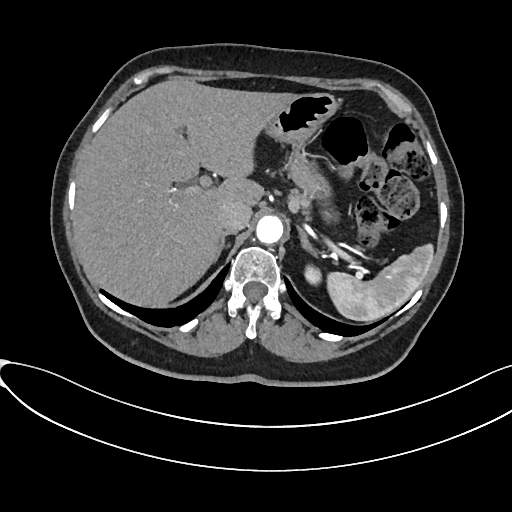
Picture 1: Axial slice of a contrast-enhanced CT (arterial phase), soft-tissue window (W 400, L 40).
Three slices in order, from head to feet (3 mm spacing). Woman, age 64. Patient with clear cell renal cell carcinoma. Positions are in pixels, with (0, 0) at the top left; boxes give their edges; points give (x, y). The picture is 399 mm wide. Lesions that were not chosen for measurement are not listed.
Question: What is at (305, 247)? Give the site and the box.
Answer: Left adrenal lesion, 0.9 cm in long axis; box (left=301, top=238, right=307, bottom=248).
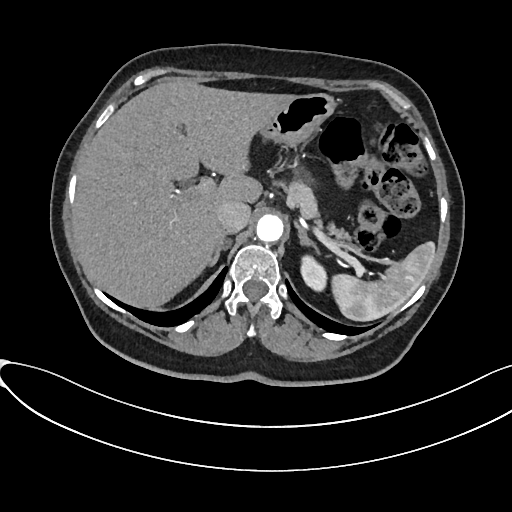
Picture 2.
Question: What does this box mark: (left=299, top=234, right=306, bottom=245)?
Answer: Left adrenal lesion, 1.0 × 0.5 cm.
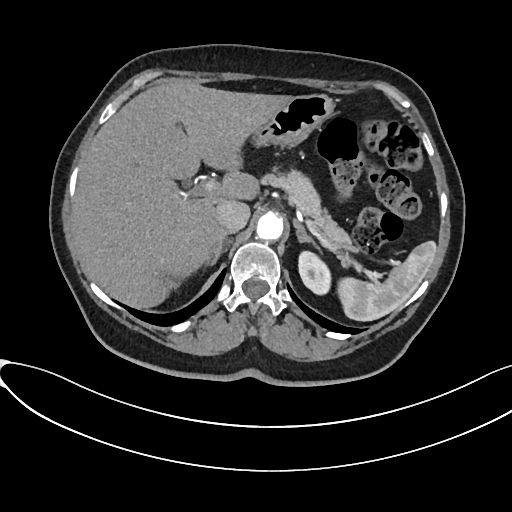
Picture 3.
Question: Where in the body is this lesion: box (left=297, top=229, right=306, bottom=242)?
Answer: Left adrenal lesion, 1.1 cm in long axis, averaging 50 HU.